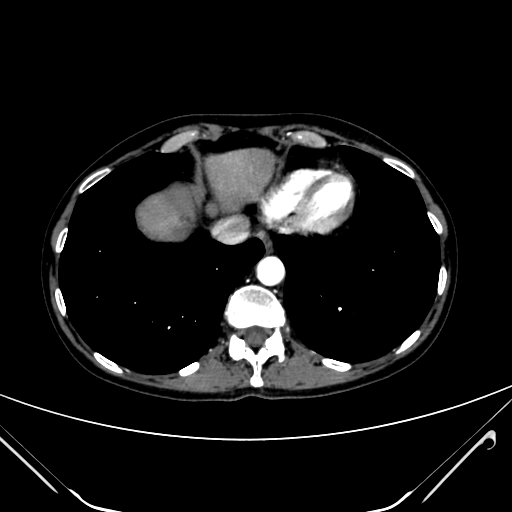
Picture 1: Contrast-enhanced CT, axial slice, soft-tissue window (W 300, L 70).
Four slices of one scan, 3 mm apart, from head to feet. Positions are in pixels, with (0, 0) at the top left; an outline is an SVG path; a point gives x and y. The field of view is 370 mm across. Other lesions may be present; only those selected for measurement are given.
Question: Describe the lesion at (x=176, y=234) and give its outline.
Answer: Outer part of the hepatic mass, 13 × 10 mm; outline M175 226H183L186 230L185 236L178 240L173 239L170 235V230Z.
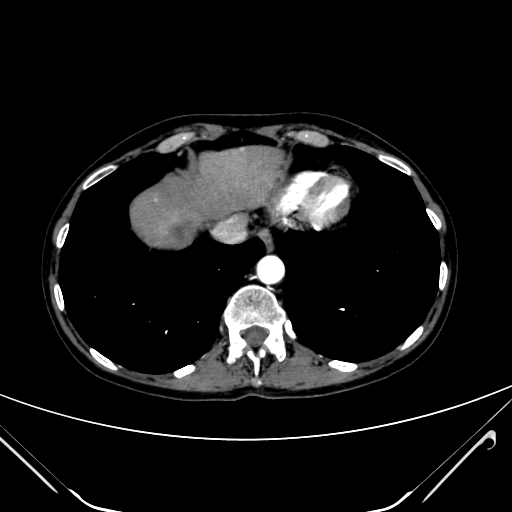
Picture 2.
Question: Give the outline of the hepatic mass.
Answer: Outline M179 220L192 221L196 229L190 243L180 248L170 246L166 239V233L168 227Z, 24 mm in long axis, about 45 HU.
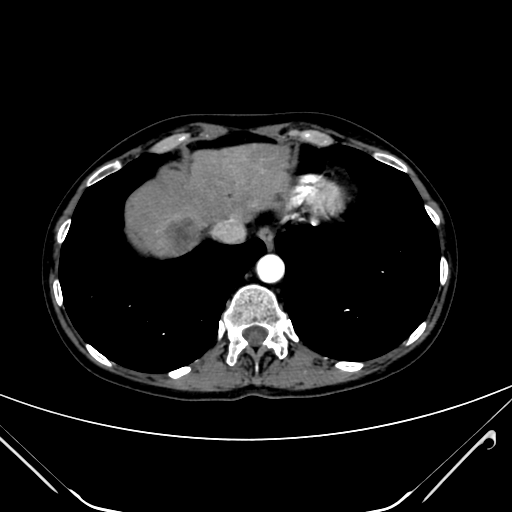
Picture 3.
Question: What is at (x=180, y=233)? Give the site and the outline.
Answer: Hepatic mass, 33 mm in long axis, averaging 45 HU; outline M180 216H190L195 218L199 224V234L195 245L175 256L167 254L163 250L161 240L166 226L172 220Z.
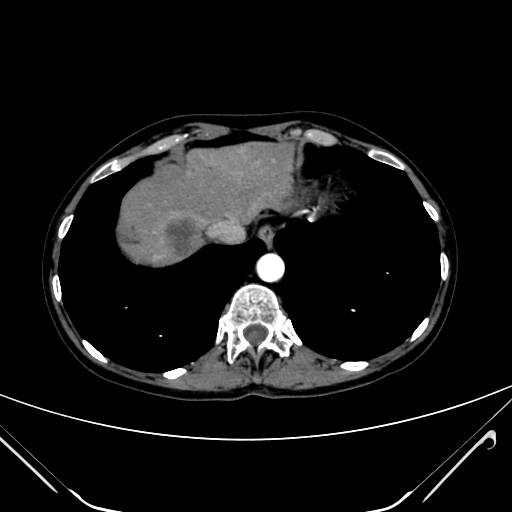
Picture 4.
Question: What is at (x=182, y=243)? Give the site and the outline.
Answer: Hepatic mass, 37 mm in long axis, averaging 40 HU; outline M181 214L194 215L200 222V242L198 247L181 259L174 260L168 258L161 249L162 228L174 216Z.